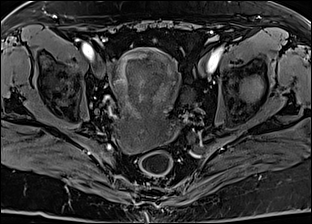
Picture 1: Axial slice of a post-contrast fat-suppressed T1-weighted MRI. 279 mm wide.
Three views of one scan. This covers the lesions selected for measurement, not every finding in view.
The uterus (wall and tumor together) is seen (85 mm in long axis).
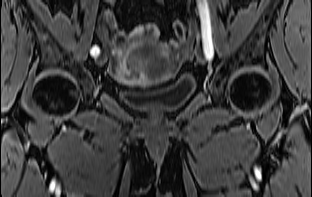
Picture 2: Post-contrast fat-suppressed T1-weighted MRI, coronal reformat. 279 mm wide.
The picture shows the uterus (wall and tumor together), 62 mm in long axis.
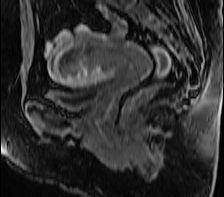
Picture 3: Post-contrast fat-suppressed T1-weighted MRI, sagittal reformat. 200 mm wide.
The picture shows the uterus (wall and tumor together), 84 mm in long axis.
Whole uterus (wall and tumor together): 85 × 56 × 50 mm (long axis, short axis, height); volume about 89 mL.
Tissue diagnosis of the tumor in the uterus: endometrioid adenocarcinoma of the endometrium.